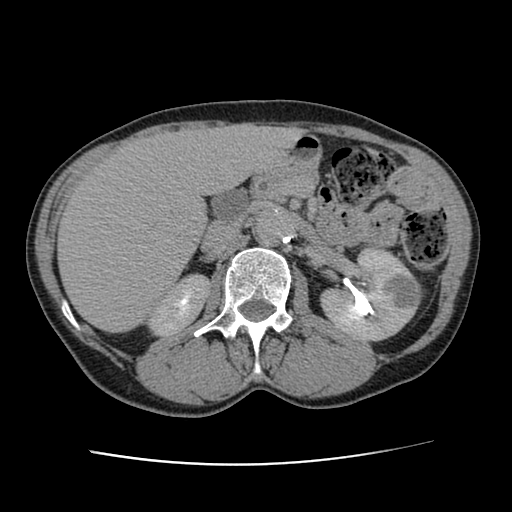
Picture 1: Axial slice of a contrast-enhanced CT (delayed phase), soft-tissue window.
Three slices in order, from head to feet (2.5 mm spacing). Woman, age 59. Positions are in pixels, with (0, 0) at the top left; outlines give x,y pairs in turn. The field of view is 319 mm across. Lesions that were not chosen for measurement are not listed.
Measured lesion: Left renal mass: 27 × 23 mm; outline (400,271,409,274,415,278,420,290,420,299,417,306,404,310,393,307,385,300,381,292,381,284,383,279,391,273).
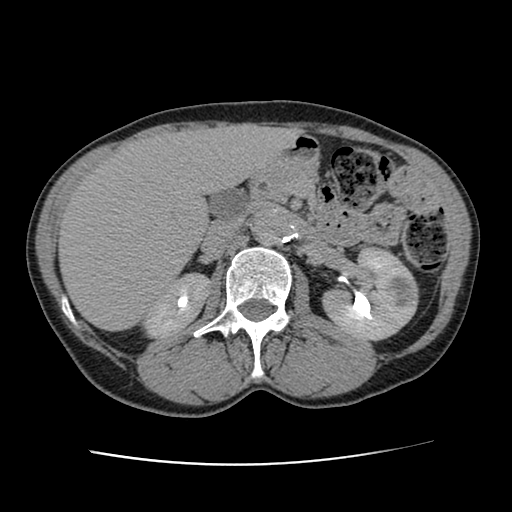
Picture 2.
The picture shows the edge of the left renal mass, 23 × 19 mm; outline (402,274,408,277,414,285,416,297,414,304,407,308,398,307,386,295,386,281,393,275).
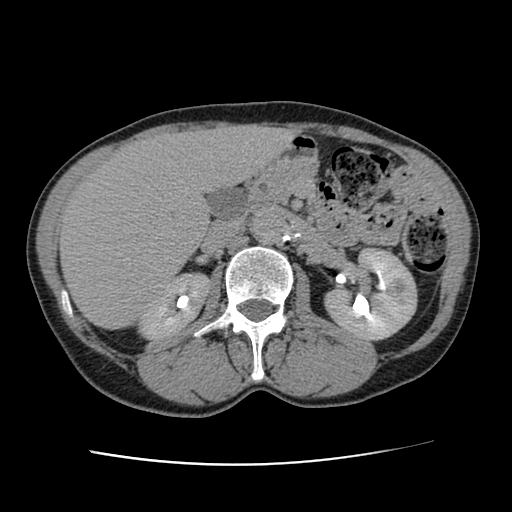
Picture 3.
The outer part of the left renal mass is seen (20 × 14 mm); outline (402,277,409,283,411,290,411,298,407,306,400,306,391,296,389,292,389,283,392,278).
Tissue diagnosis of the left renal mass: renal cell carcinoma of the clear cell type.